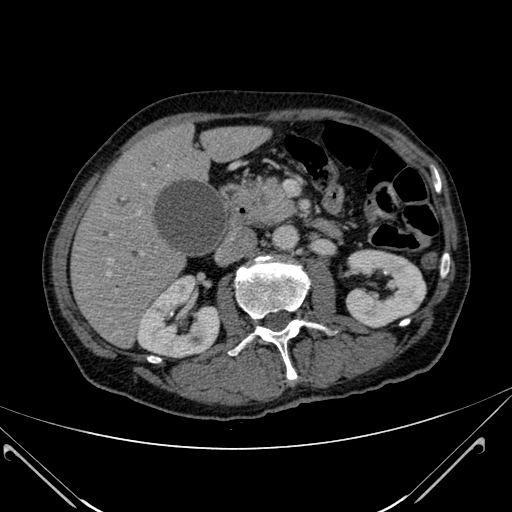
Contrast-enhanced CT, axial slice, soft-tissue window.
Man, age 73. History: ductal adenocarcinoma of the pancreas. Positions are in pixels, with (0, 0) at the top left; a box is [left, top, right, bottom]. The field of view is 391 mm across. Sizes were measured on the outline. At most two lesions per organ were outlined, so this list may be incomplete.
- Mass in the head of the pancreas: 1.2 × 1.2 cm; box [258, 192, 272, 206]